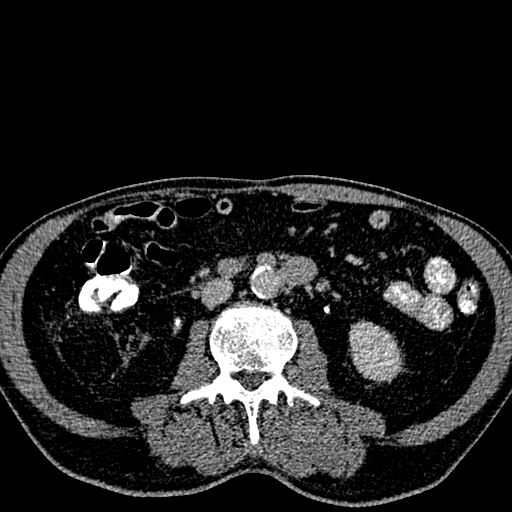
Picture 1: Delayed-phase CT, axial slice, soft-tissue window (W 300, L 70).
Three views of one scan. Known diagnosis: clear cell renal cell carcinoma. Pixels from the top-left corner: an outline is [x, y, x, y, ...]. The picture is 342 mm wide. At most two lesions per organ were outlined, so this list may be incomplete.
- Para-aortic lymph node (no. 1): 2.0 cm in short axis, averaging 75 HU; outline [296, 256, 304, 256, 312, 259, 317, 266, 317, 275, 312, 281, 306, 284, 289, 283, 282, 274, 282, 265, 287, 259]
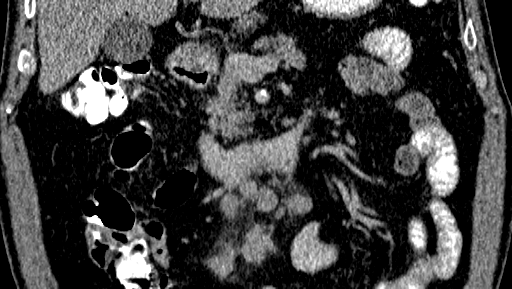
Picture 2: Coronal reformat of a delayed-phase CT, soft-tissue window (W 300, L 70).
| Finding | Details | Position |
|---|---|---|
| Para-aortic lymph node (no. 2) | 2.5 × 1.8 cm, averaging 70 HU | outline [227, 242, 231, 242, 234, 244, 237, 250, 233, 253, 234, 256, 232, 262, 233, 264, 231, 267, 233, 270, 232, 272, 226, 273, 225, 275, 225, 277, 218, 277, 217, 275, 211, 272, 209, 268, 206, 266, 206, 264, 207, 262, 208, 261, 209, 258, 215, 254, 216, 253, 221, 250, 223, 244] |
| Para-aortic lymph node (no. 1) | 1.6 cm in short axis, mean 70 HU | outline [293, 192, 302, 192, 307, 194, 312, 201, 313, 205, 311, 209, 306, 213, 296, 214, 290, 213, 286, 203, 286, 199] |
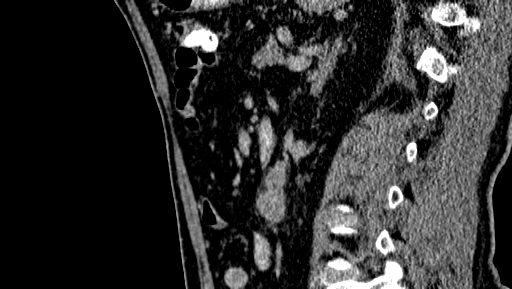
Picture 3: Sagittal reformat of a contrast-enhanced CT (delayed phase), soft-tissue window (W 300, L 70).
- Para-aortic lymph node (no. 1): 2.5 × 1.8 cm, averaging 80 HU; outline [266, 188, 277, 188, 281, 200, 284, 203, 285, 214, 279, 222, 268, 222, 257, 209, 256, 198, 260, 192]
In three dimensions the para-aortic lymph node (no. 1) is 2.5 × 2.0 cm across and 2.3 cm from top to bottom, with a volume near 5.8 mL.